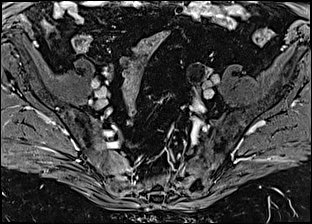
Picture 1: Axial slice of a post-contrast fat-suppressed T1-weighted MRI.
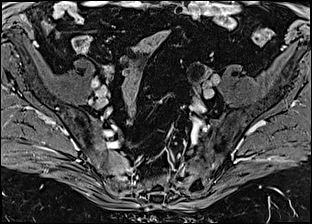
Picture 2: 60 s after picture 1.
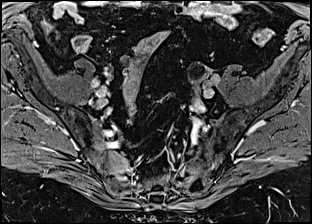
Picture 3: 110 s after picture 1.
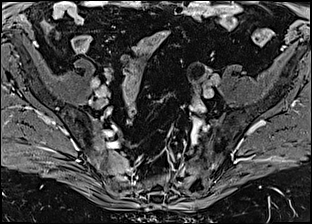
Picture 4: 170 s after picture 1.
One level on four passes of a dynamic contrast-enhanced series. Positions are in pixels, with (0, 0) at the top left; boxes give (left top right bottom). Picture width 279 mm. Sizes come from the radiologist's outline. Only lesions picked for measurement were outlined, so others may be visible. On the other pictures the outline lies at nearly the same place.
The picture shows the region outlined as a left pelvic lymph node, box (187 62 205 82).